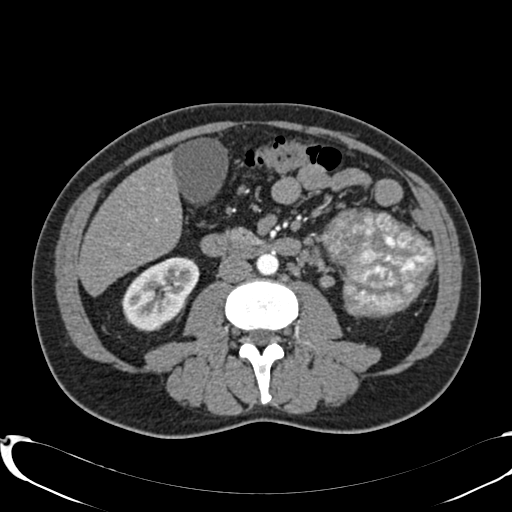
Picture 1: Axial slice of a contrast-enhanced CT (arterial phase), soft-tissue window (W 400, L 40), mean of 3 thin slices.
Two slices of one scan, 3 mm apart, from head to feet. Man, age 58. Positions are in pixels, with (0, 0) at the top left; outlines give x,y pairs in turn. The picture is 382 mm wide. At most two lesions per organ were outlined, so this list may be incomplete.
Outlined region in the left kidney: 86 × 78 mm; outline (364,208,388,213,430,244,433,264,426,282,408,304,392,313,361,316,350,313,346,308,345,269,342,264,326,255,323,246,326,227,336,214,345,210).
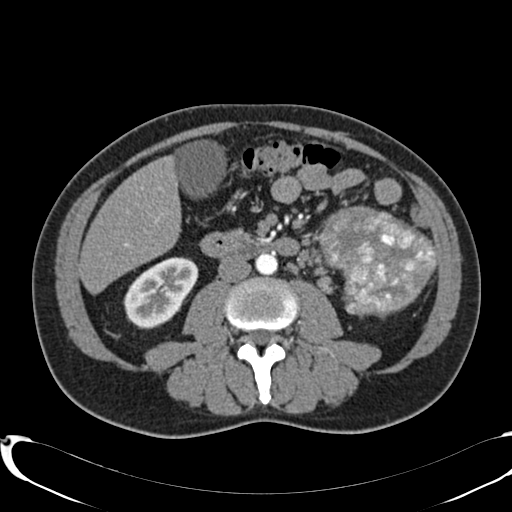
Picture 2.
The picture shows the outlined region in the left kidney, 90 × 80 mm; outline (355,206,370,207,389,214,416,229,431,241,436,254,435,266,422,290,408,306,397,311,375,315,357,315,347,312,345,306,347,280,345,270,326,264,320,253,320,235,323,224,334,212).
The tumor in the left kidney proved to be renal cell carcinoma of the clear cell type.